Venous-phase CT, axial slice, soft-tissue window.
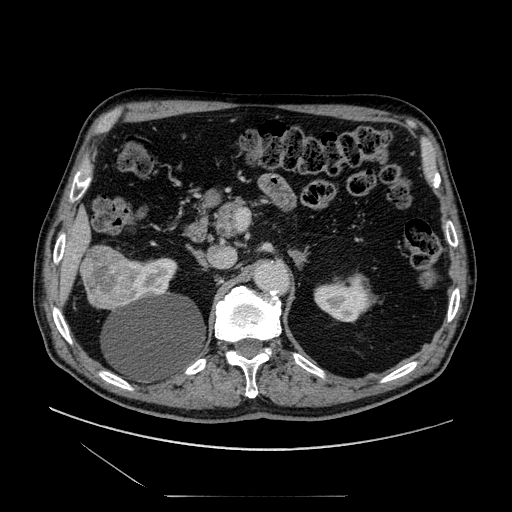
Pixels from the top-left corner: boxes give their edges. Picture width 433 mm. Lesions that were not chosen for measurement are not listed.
- Tumor in the right kidney: 55 × 44 mm; box (left=81, top=245, right=134, bottom=308)
- Lesion in the left adrenal gland: 18 × 10 mm; box (left=292, top=250, right=304, bottom=269)
Pathology of the tumor in the right kidney: renal cell carcinoma of the clear cell type.